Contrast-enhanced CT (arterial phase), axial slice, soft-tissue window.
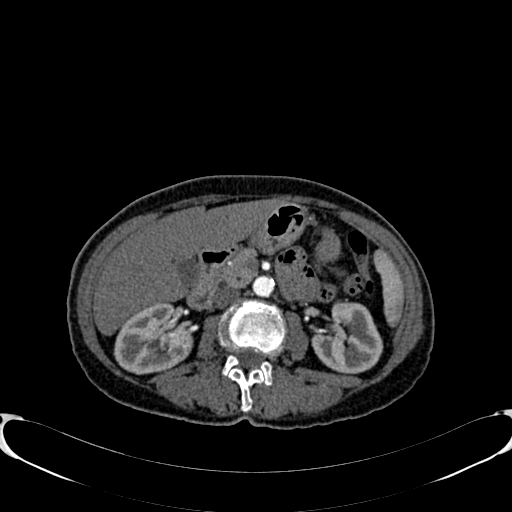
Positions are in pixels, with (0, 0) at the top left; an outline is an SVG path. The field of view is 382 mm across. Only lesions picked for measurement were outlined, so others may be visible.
- Outer part of the right renal mass: 20 mm in long axis; outline M177 329L185 331L190 334L192 339L191 342L184 347L181 348H173L168 342L167 334L169 331Z